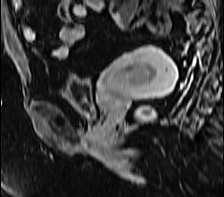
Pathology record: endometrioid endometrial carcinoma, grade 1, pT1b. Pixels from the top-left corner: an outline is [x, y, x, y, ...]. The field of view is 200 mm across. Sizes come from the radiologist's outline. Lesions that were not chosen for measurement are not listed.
The picture shows the tumor-bearing uterus, 7.6 × 5.1 cm; outline [143, 45, 154, 45, 160, 47, 175, 62, 178, 77, 173, 89, 164, 97, 140, 97, 125, 104, 102, 106, 99, 95, 101, 92, 97, 88, 100, 72, 123, 52].
Sagittal reformat of a post-contrast fat-suppressed T1-weighted MRI.